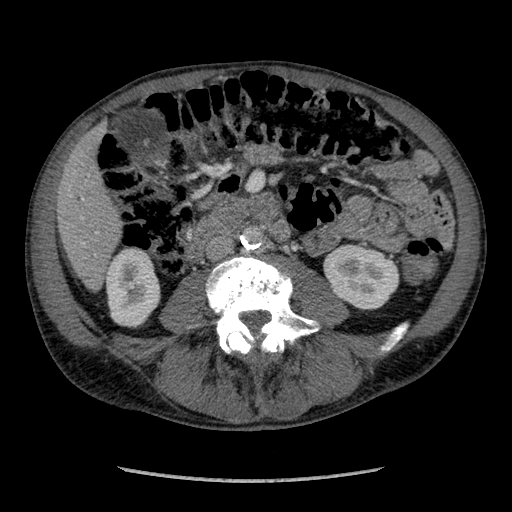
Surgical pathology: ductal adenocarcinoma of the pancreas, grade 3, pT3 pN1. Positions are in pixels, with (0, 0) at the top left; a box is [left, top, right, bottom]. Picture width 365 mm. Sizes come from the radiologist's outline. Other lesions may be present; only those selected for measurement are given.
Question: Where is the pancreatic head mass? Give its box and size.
Answer: Box [216, 197, 252, 227], 28 × 22 mm, averaging 80 HU.
Venous-phase CT, axial slice, soft-tissue window (W 450, L 110).